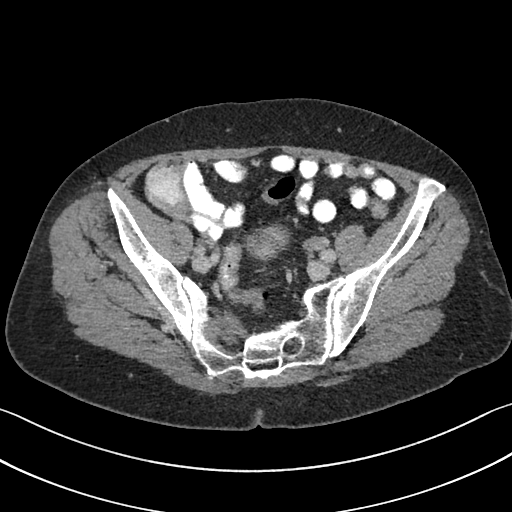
Picture 1: Venous-phase CT, axial slice, soft-tissue window.
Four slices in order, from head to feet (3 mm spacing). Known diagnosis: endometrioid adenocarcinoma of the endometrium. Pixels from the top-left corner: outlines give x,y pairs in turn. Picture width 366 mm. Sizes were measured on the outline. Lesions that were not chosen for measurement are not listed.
The outer part of the uterus is seen (33 × 24 mm); outline (272,224,285,225,289,231,289,240,285,249,274,257,268,259,259,259,248,252,247,239,252,232,258,228).
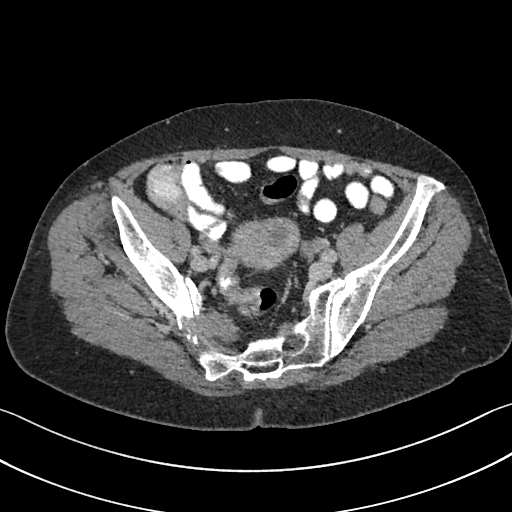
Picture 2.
The picture shows the edge of the uterus, 49 × 37 mm; outline (265,218,291,220,299,232,299,242,291,254,278,264,263,270,247,266,240,261,232,242,233,233,238,226).
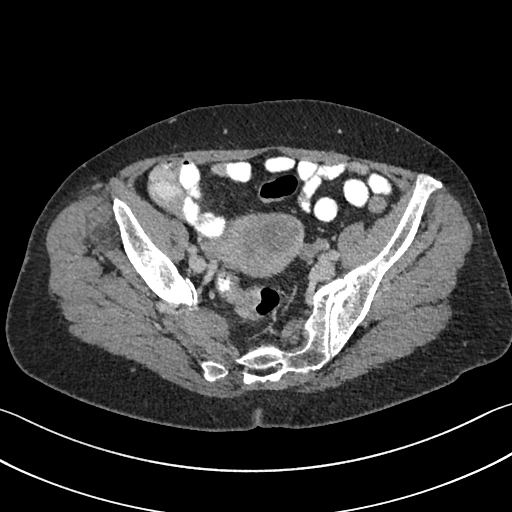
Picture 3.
The picture shows the uterus, 62 mm in long axis; outline (277,212,287,213,301,222,303,230,301,247,296,257,276,274,261,277,251,275,229,267,222,258,221,242,230,223,241,216).
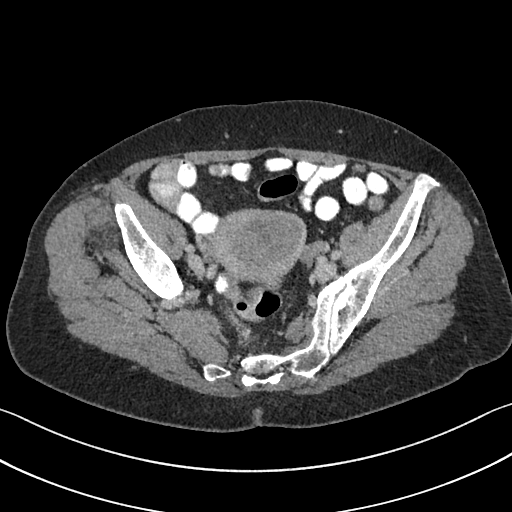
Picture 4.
The picture shows the uterus, 68 × 58 mm; outline (248,209,268,209,292,213,303,220,305,236,301,250,283,281,274,285,265,285,232,273,218,261,214,249,220,224,226,217).